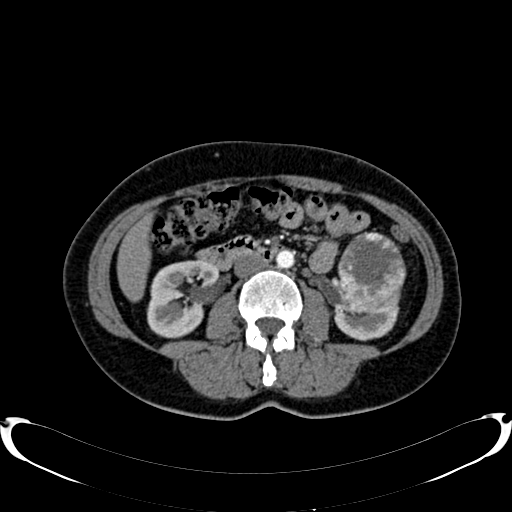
Picture 1: Contrast-enhanced CT, axial slice, soft-tissue window (W 360, L 60), mean of 3 thin slices.
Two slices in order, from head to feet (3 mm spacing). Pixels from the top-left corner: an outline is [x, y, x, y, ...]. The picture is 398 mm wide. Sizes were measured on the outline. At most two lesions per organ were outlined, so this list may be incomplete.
[{"finding": "left renal mass", "details": "61 × 51 mm, mean 60 HU", "outline": "[364, 232, 374, 232, 389, 238, 397, 247, 403, 264, 403, 277, 397, 289, 383, 302, 361, 308, 348, 303, 338, 280, 339, 262, 352, 238]"}]
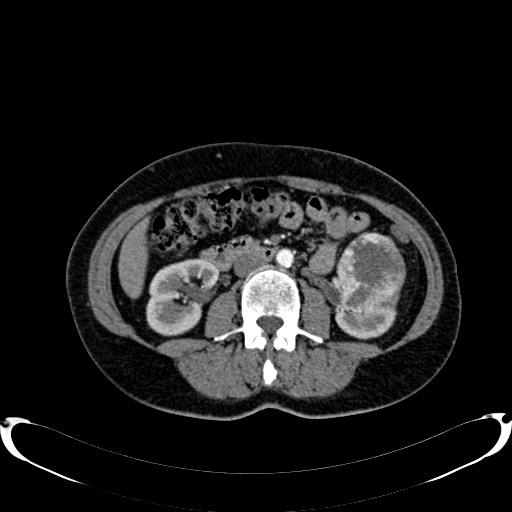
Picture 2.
[{"finding": "left renal mass", "details": "62 × 52 mm, mean 65 HU", "outline": "[363, 233, 377, 233, 393, 241, 403, 263, 403, 276, 398, 287, 385, 301, 370, 308, 355, 308, 345, 301, 337, 284, 338, 262, 353, 238]"}]
Pathology of the left renal mass: clear cell RCC.